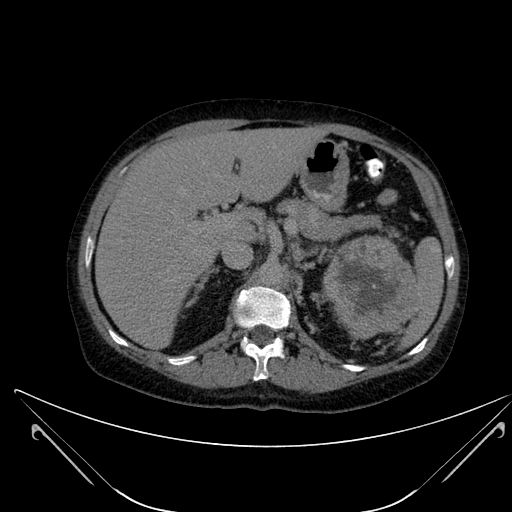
TECHNIQUE: Contrast-enhanced CT (delayed phase), axial slice, soft-tissue window (W 400, L 90), mean of 3 thin slices.
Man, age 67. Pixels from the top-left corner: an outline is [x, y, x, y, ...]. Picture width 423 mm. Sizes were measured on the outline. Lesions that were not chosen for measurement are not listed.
FINDINGS: The picture shows a tumor in the left kidney, 8.7 cm in long axis; outline [373, 236, 391, 241, 410, 264, 419, 293, 419, 304, 413, 316, 396, 328, 372, 337, 357, 339, 349, 336, 338, 321, 324, 291, 322, 280, 331, 258, 340, 246, 355, 238].
IMPRESSION: The tumor in the left kidney proved to be clear cell RCC.